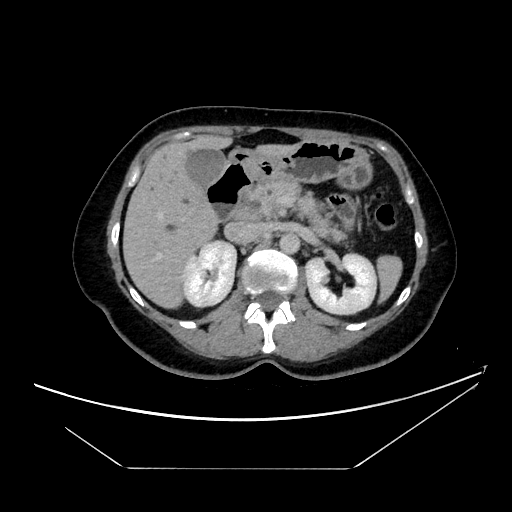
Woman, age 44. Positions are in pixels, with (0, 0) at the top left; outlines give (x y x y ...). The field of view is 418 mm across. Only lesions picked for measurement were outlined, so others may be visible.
- Mass in the head of the pancreas: 2.7 cm in long axis, averaging 85 HU; outline (265 184 273 184 277 187 278 193 272 203 270 215 264 215 261 212 259 204 252 200 252 193 259 186)
Tissue diagnosis of the mass in the head of the pancreas: pancreatic ductal adenocarcinoma.
Contrast-enhanced CT (venous phase), axial slice, soft-tissue window (W 350, L 50).